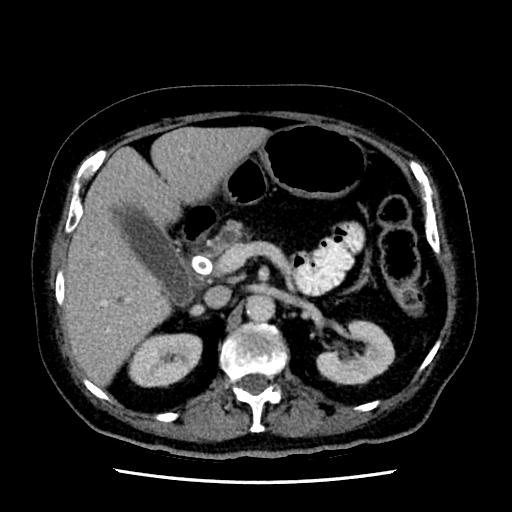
Picture 1: Axial slice of a contrast-enhanced CT, soft-tissue window (W 300, L 70).
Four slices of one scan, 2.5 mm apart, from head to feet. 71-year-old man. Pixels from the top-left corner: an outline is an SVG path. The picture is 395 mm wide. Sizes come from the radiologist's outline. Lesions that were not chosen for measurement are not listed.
- Outer part of the region outlined as the pancreatic duct: outline M228 230H235L237 235L236 241L224 247L220 246L219 238L221 233Z
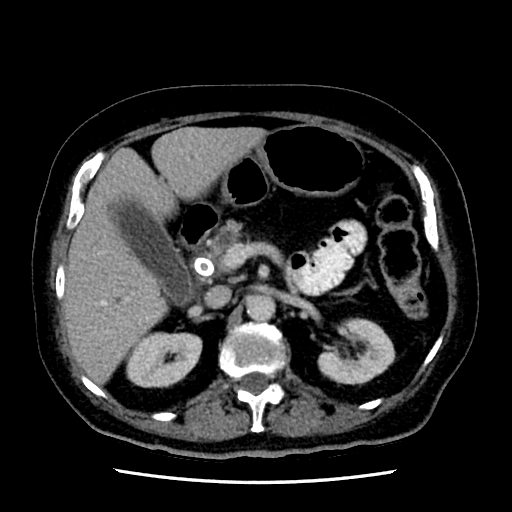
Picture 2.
- Edge of the region outlined as the pancreatic duct: outline M226 231H231L234 235L233 243L226 251H219L217 248V242L219 236Z
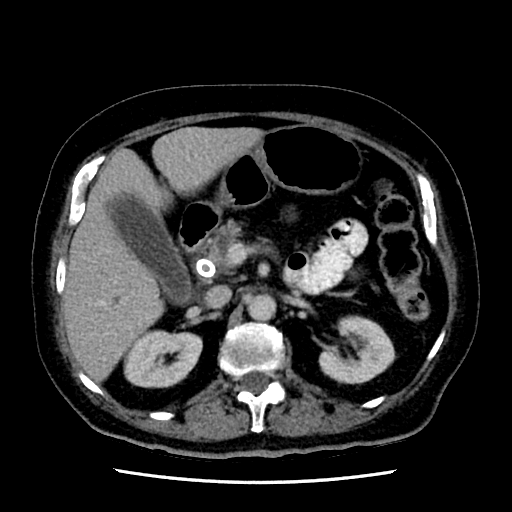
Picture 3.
- Edge of the region outlined as the pancreatic duct: outline M229 232L232 235V243L225 254H219L216 250L217 241L222 234Z
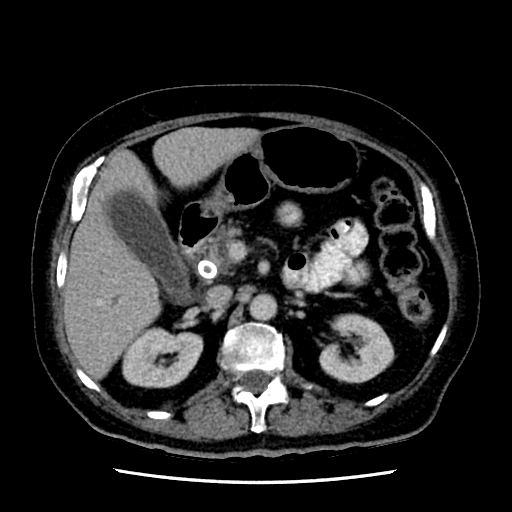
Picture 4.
- Edge of the region outlined as the pancreatic duct: outline M227 235L231 239L229 253L225 259H218L215 255L216 243L221 236Z